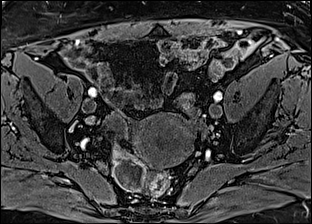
Picture 1: Axial slice of a post-contrast fat-suppressed T1-weighted MRI.
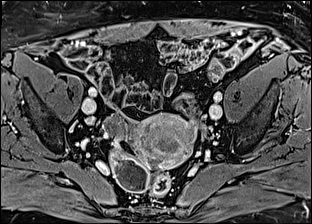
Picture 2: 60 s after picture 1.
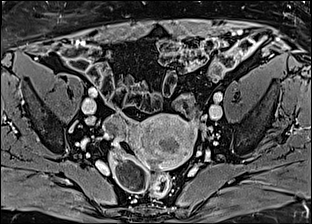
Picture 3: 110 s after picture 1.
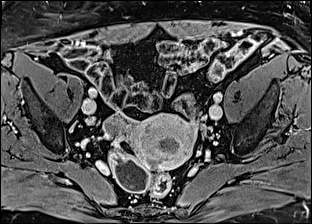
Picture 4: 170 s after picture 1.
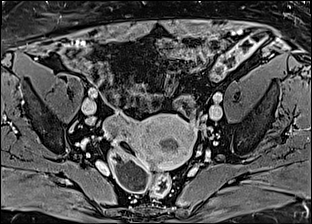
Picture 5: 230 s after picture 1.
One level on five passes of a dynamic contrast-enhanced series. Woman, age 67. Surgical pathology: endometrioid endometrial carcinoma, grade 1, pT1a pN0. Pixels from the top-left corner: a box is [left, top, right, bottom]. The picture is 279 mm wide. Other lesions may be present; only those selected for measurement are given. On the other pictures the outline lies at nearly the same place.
- Uterus with the tumor inside it: 6.1 × 5.1 cm; box [128, 114, 196, 170]
Signal of the uterus with the tumor inside it, relative to picture 1: 1.8× on picture 2, 2.0× on picture 3, 2.0× on picture 4 and 2.0× on picture 5.